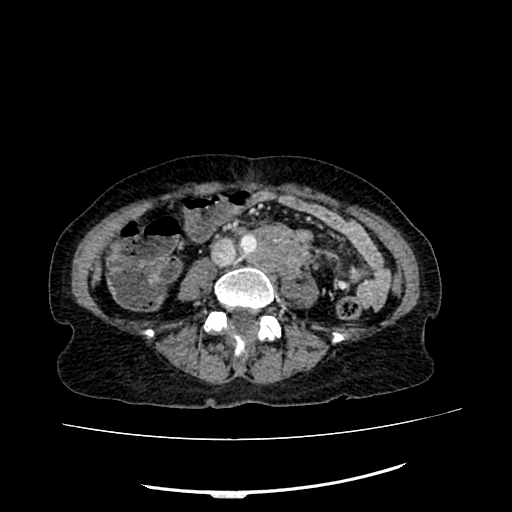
Picture 1: Contrast-enhanced CT, axial slice, soft-tissue window (W 360, L 60).
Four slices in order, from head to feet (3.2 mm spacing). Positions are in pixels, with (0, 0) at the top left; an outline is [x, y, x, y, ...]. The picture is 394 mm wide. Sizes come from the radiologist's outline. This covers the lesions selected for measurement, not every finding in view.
Retroperitoneal mass: 5.0 × 4.2 cm, about 75 HU; outline [276, 224, 286, 229, 305, 232, 309, 239, 307, 259, 295, 274, 289, 275, 277, 274, 253, 265, 249, 257, 256, 250, 259, 244, 254, 234, 254, 229].
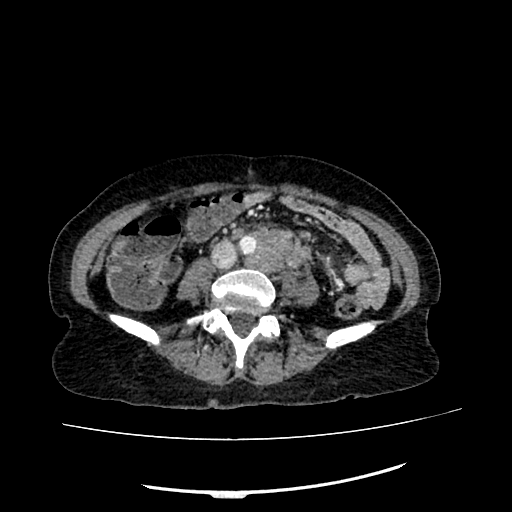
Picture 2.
Edge of the retroperitoneal mass: 4.2 cm in long axis; outline [268, 229, 286, 230, 290, 232, 297, 249, 283, 269, 276, 272, 266, 272, 246, 264, 246, 258, 255, 251, 257, 245, 254, 235, 256, 231].
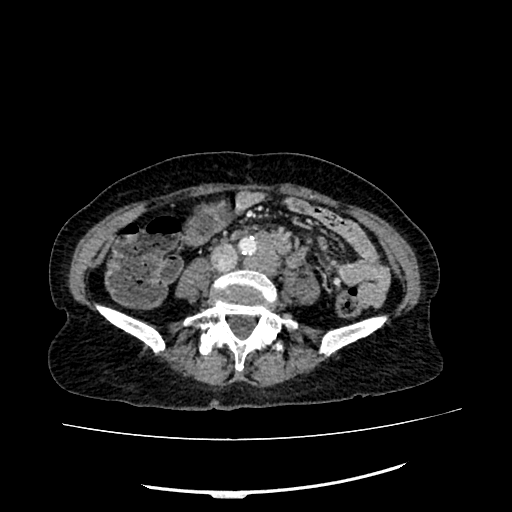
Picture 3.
The edge of the retroperitoneal mass is seen (4.1 × 3.1 cm); outline [260, 233, 282, 233, 290, 242, 291, 246, 289, 251, 282, 256, 281, 263, 274, 274, 268, 274, 258, 269, 246, 268, 243, 265, 245, 259, 257, 253, 257, 238].
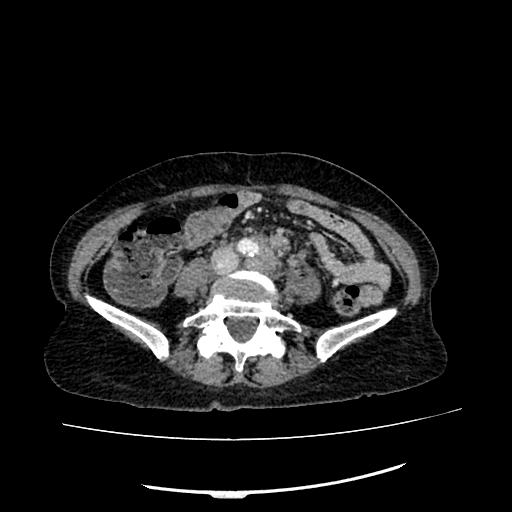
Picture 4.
The picture shows the outer part of the retroperitoneal mass, 3.9 cm in long axis; outline [255, 235, 261, 235, 268, 239, 281, 236, 289, 243, 287, 248, 279, 250, 277, 255, 279, 259, 279, 268, 272, 273, 246, 267, 244, 264, 246, 258, 256, 257, 259, 254, 258, 247, 253, 240].